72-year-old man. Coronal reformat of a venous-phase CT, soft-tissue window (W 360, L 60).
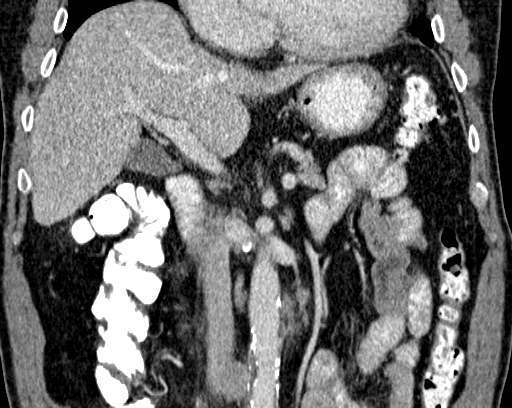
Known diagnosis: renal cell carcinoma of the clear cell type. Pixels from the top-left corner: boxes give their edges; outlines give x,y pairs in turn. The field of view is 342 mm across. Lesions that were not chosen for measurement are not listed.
Lesions selected for measurement:
- Para-aortic lymph node (no. 1): 27 × 19 mm; outline (231,361,238,361,246,365,248,382,245,385,245,393,229,400,228,397,221,391,219,382,227,363)
- Outer part of the para-aortic lymph node (no. 2): 8 × 4 mm; box (left=288, top=324, right=299, bottom=331)